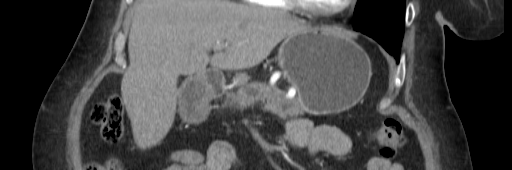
TECHNIQUE: Coronal reformat of an arterial-phase CT, soft-tissue window.
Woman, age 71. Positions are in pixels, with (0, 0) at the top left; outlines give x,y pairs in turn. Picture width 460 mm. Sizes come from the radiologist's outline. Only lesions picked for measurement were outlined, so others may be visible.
FINDINGS: The picture shows a pancreatic mass, 34 × 8 mm; outline (261,98,263,100,238,106,227,102,229,100,226,99).